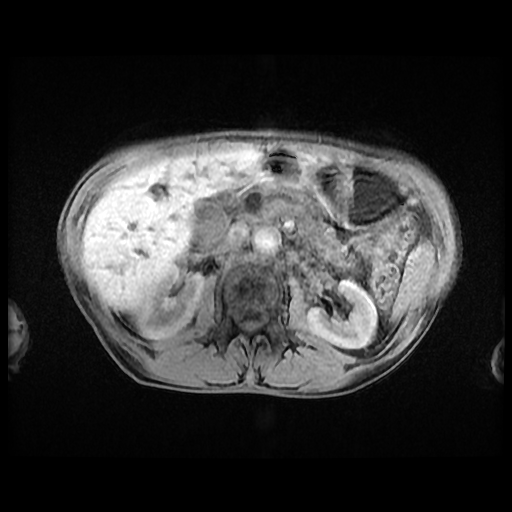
Axial slice of a fat-suppressed T1-weighted MRI.
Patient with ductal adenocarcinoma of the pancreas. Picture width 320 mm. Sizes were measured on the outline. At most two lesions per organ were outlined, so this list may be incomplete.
- Region outlined as the pancreatic duct: 56 mm in long axis